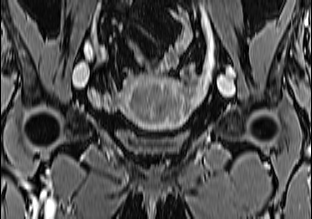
Post-contrast fat-suppressed T1-weighted MRI, coronal reformat.
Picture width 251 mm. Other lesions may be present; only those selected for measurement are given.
The uterus (wall and tumor together) is seen (58 × 43 mm).
Tissue diagnosis of the tumor in the uterus: endometrioid adenocarcinoma of the endometrium.